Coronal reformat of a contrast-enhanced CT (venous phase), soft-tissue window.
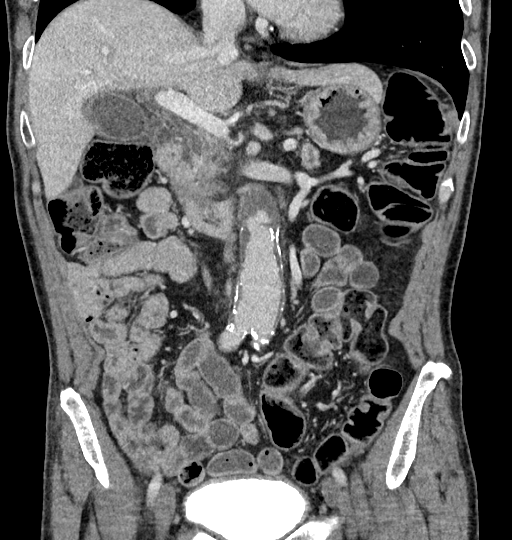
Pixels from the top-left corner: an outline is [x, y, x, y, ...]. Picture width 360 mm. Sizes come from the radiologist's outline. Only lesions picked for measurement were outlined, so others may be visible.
Selected for measurement: The picture shows a pancreatic head mass, 3.1 cm in long axis; outline [198, 168, 216, 171, 214, 177, 215, 181, 214, 191, 209, 195, 201, 196, 175, 187, 194, 183, 196, 169].
Tissue diagnosis of the pancreatic head mass: pancreatic ductal adenocarcinoma.